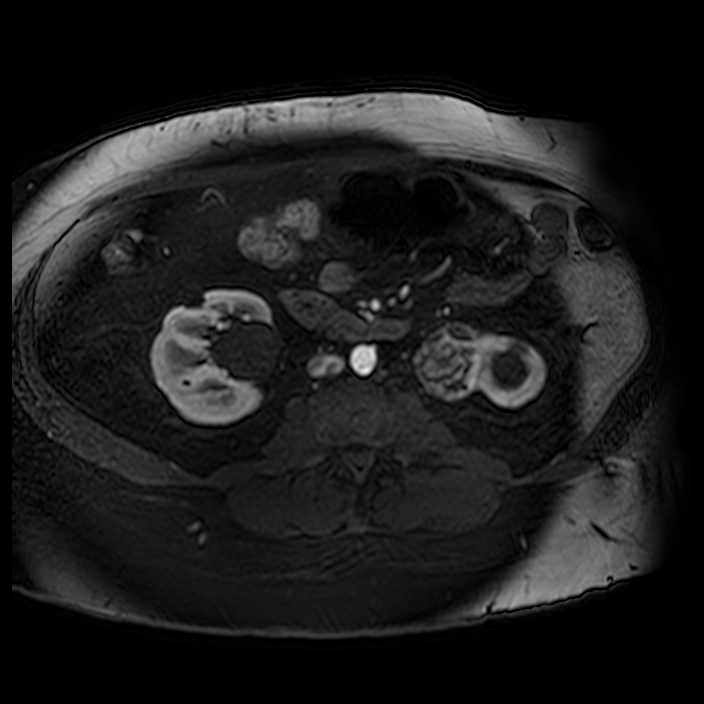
Picture 1: Axial slice of a post-contrast fat-suppressed T1-weighted MRI.
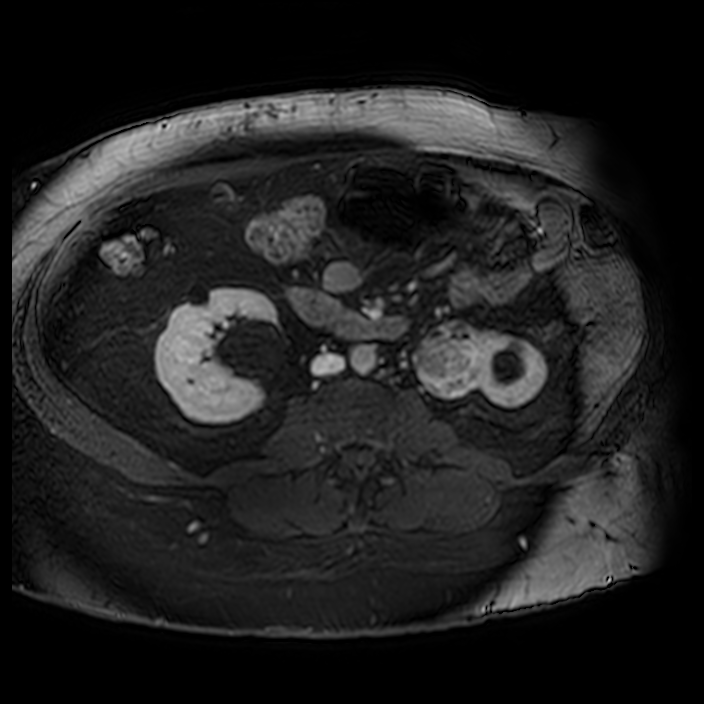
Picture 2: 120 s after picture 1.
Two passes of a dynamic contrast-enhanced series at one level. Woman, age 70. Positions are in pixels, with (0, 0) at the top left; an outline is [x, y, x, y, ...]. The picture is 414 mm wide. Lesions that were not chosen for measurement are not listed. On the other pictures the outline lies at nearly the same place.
- Mass in the left kidney: 47 × 39 mm; outline [460, 320, 473, 326, 478, 335, 479, 374, 476, 385, 469, 392, 456, 397, 444, 398, 425, 388, 416, 370, 415, 356, 422, 339, 433, 328, 446, 322]
Signal of the mass in the left kidney, relative to picture 1: 1.4× on picture 2.
The mass in the left kidney proved to be clear cell renal cell carcinoma.